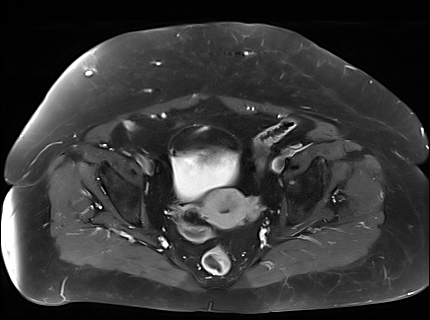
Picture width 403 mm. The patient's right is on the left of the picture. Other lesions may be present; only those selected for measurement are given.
- Tumor-bearing uterus: 43 mm in long axis
The tumor in the uterus proved to be endometrioid endometrial carcinoma.
Axial slice of a post-contrast fat-suppressed T1-weighted MRI.